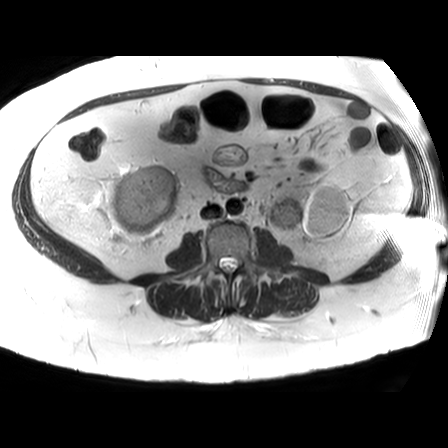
Picture 1: T2-weighted MRI, axial slice.
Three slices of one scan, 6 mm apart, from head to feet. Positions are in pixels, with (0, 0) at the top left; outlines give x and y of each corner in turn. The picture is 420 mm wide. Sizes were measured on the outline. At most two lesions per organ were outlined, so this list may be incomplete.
FINDINGS: Tumor in the left kidney: 33 × 32 mm; <outline>283 198 291 198 296 200 302 210 302 219 300 224 289 231 278 230 272 223 270 218 270 209 272 204</outline>.
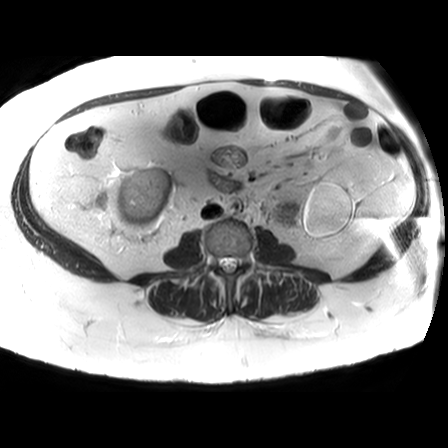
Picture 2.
FINDINGS: The picture shows the outer part of the tumor in the left kidney, 28 × 27 mm; <outline>284 200 294 201 300 208 300 218 296 224 290 226 280 226 278 225 275 222 273 216 273 212 275 206 279 202</outline>.
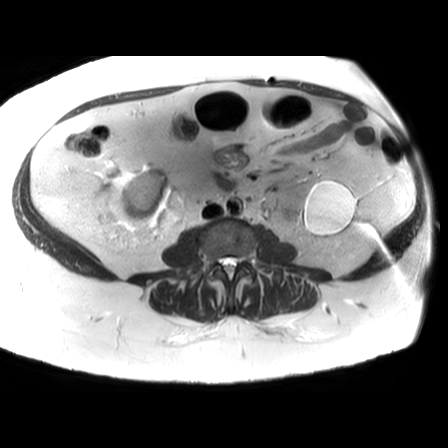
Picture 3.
FINDINGS: Edge of the tumor in the left kidney: 19 mm in long axis; <outline>290 206 298 210 298 219 294 223 285 223 281 220 280 212 283 207</outline>.
IMPRESSION: Pathology of the tumor in the left kidney: clear cell renal cell carcinoma.